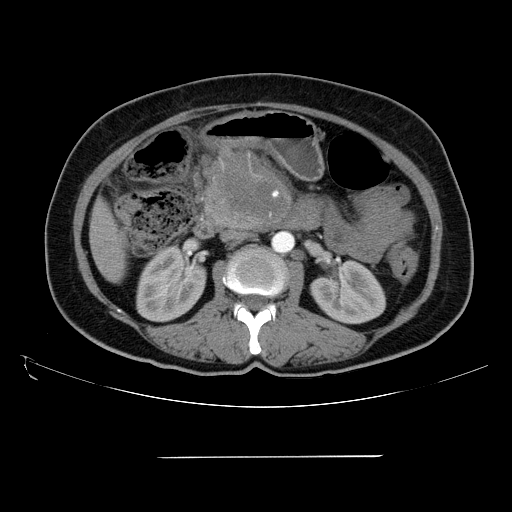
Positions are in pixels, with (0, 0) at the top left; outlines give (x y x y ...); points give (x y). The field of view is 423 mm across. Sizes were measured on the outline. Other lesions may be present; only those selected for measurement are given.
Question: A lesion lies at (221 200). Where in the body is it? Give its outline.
Answer: Mass in the head of the pancreas, 75 × 66 mm, averaging 55 HU; outline (225 148 236 153 251 151 266 169 288 186 291 204 277 223 263 228 235 228 208 219 204 210 204 196).
Tissue diagnosis of the mass in the head of the pancreas: ductal adenocarcinoma of the pancreas.
Contrast-enhanced CT, axial slice, soft-tissue window (W 350, L 50).